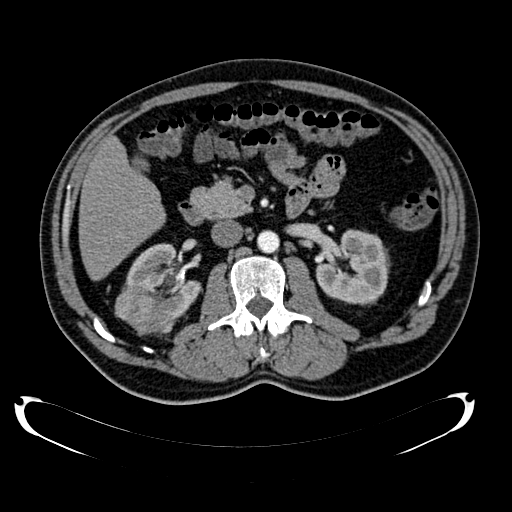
Picture 1: Arterial-phase CT, axial slice, soft-tissue window (W 350, L 50), mean of 3 thin slices. 443 mm wide.
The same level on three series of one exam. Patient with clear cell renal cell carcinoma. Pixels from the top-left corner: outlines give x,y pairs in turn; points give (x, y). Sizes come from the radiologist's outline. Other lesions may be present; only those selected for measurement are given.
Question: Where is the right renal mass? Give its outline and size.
Answer: Outline (131,287,139,287,161,296,174,308,173,324,161,332,138,332,118,313,118,296), 54 mm in long axis, averaging 60 HU.
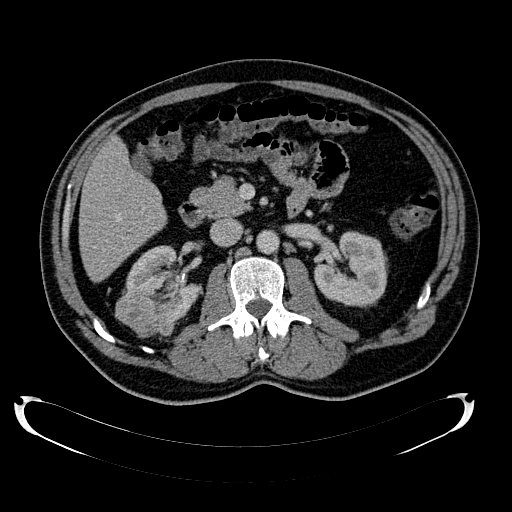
Picture 2: Axial slice of a contrast-enhanced CT (venous phase), soft-tissue window (W 360, L 60), mean of 3 thin slices. 443 mm wide.
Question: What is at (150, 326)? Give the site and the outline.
Answer: Right renal mass, 56 mm in long axis, about 70 HU; outline (131,292,146,296,170,319,172,332,164,335,157,330,148,337,139,337,116,318,116,302).
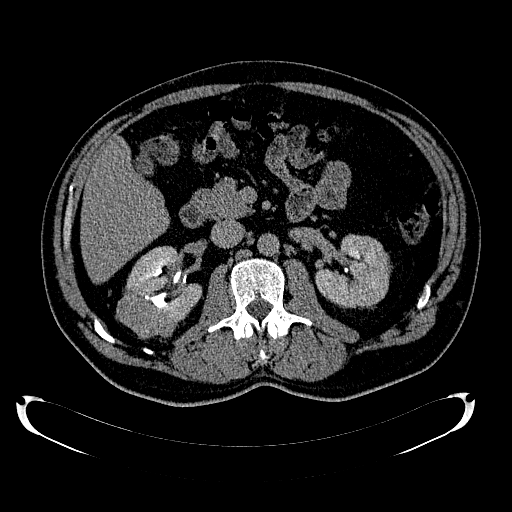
Picture 3: Axial slice of a delayed-phase CT, soft-tissue window (W 300, L 70). 444 mm wide.
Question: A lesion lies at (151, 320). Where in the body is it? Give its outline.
Answer: Right renal mass, 54 × 29 mm, mean 65 HU; outline (127,295,142,297,156,308,169,311,174,318,174,328,167,335,142,337,120,321,117,313,118,302).
The right renal mass measures 60 HU on picture 1 (arterial phase), 70 HU on picture 2 (venous phase) and 65 HU on picture 3 (delayed phase).